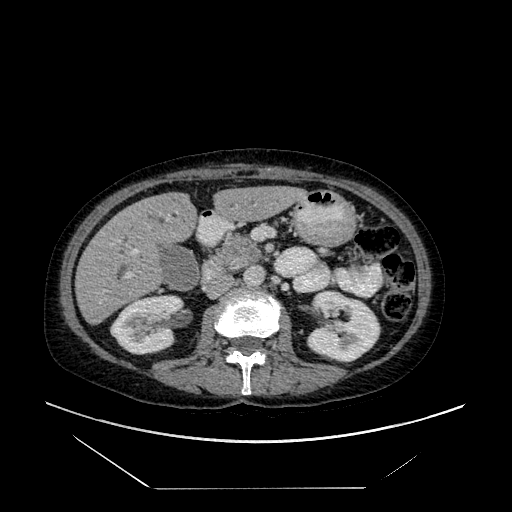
Picture 1: Contrast-enhanced CT (venous phase), axial slice, soft-tissue window (W 360, L 60).
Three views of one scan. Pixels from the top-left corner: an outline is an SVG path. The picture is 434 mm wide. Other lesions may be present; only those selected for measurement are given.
Measured lesion:
- Tumor in the pancreas: 40 × 32 mm; outline M230 233L244 236L256 246L260 254L257 260L238 270L224 267L214 259V254L223 245L226 235Z
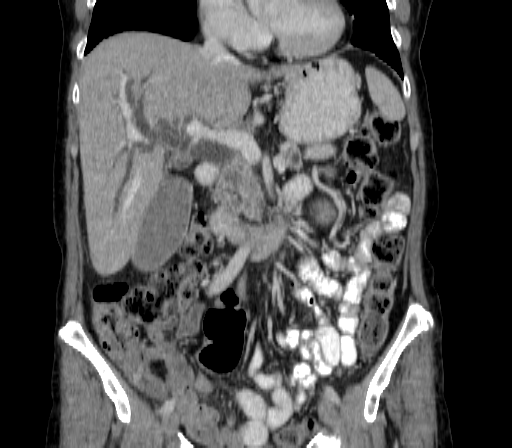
Picture 2: Coronal reformat of a venous-phase CT, soft-tissue window.
- Tumor in the pancreas: 60 mm in long axis; outline M230 159H245L250 162L257 174V181L261 183L255 192L261 198L259 202L263 208L260 210L262 217L259 223H253L242 215L236 214L227 208L225 204L215 199L219 181L217 177Z
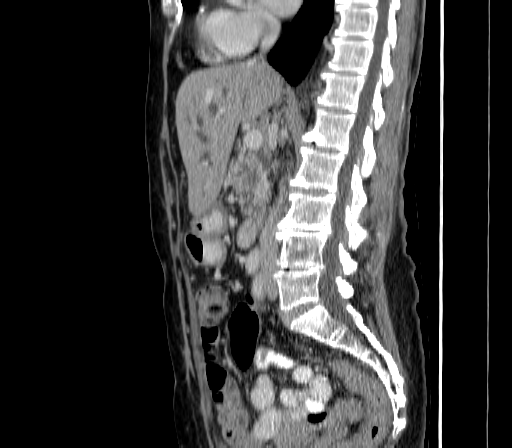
Picture 3: Venous-phase CT, sagittal reformat, soft-tissue window.
- Tumor in the pancreas: 50 × 39 mm; outline M237 159H260L267 169L265 178L270 183V194L260 208L252 214H240L244 209L242 204L239 202V195L227 178L229 171L237 167Z
Whole tumor in the pancreas: 40 × 32 × 55 mm (long axis, short axis, height); volume about 29 mL.